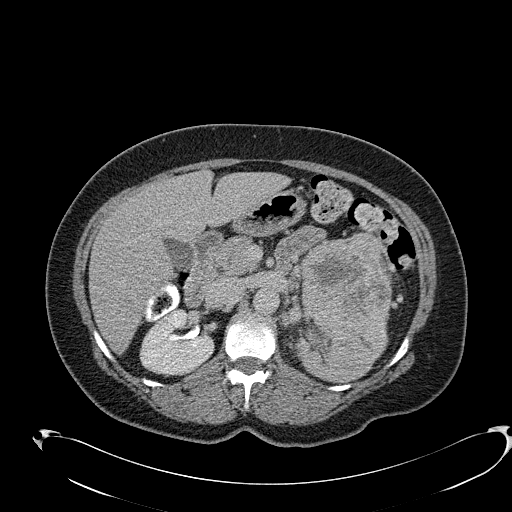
Picture 1: CT, axial slice, soft-tissue window.
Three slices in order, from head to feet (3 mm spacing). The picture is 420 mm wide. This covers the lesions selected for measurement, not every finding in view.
Tumor in the left kidney: 11.5 cm in long axis.
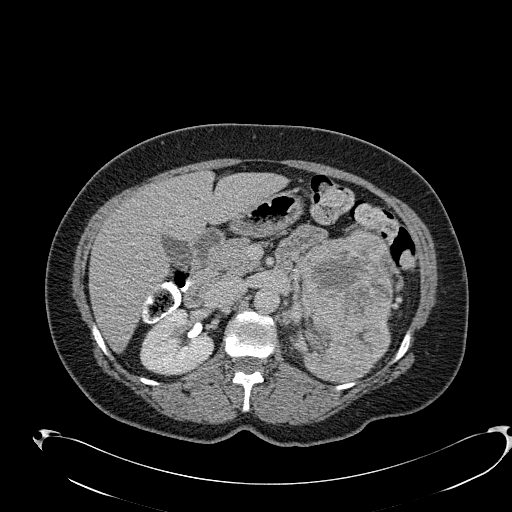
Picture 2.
A tumor in the left kidney is seen (11.8 cm in long axis).
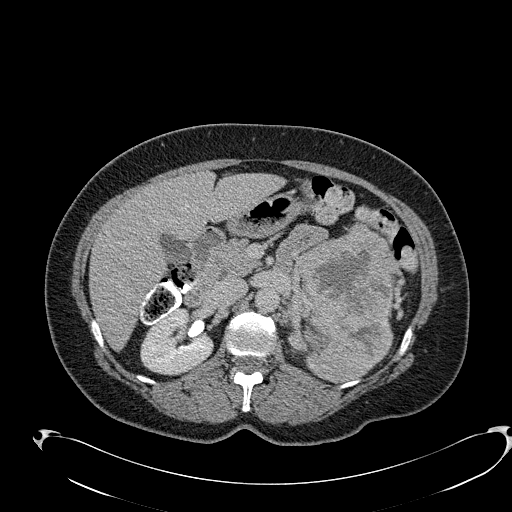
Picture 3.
Tumor in the left kidney: 12.2 × 7.8 cm.
Tissue diagnosis of the tumor in the left kidney: renal cell carcinoma of the clear cell type.